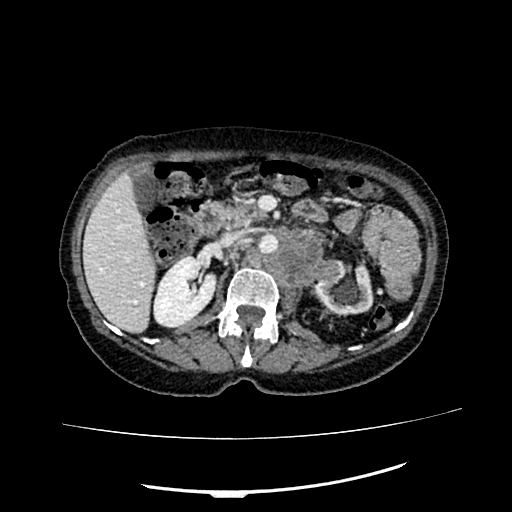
Picture 1: Contrast-enhanced CT, axial slice, soft-tissue window.
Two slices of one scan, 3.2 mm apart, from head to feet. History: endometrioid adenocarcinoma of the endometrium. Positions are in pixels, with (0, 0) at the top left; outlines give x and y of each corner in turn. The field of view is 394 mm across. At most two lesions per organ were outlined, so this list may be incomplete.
The picture shows a retroperitoneal mass, 7.3 cm in long axis; <outline>281 231 313 231 321 236 323 258 338 264 339 270 332 278 320 278 302 287 283 288 272 273 255 266 247 260 246 255 251 249 257 249 263 254 274 251 279 245 278 236</outline>.
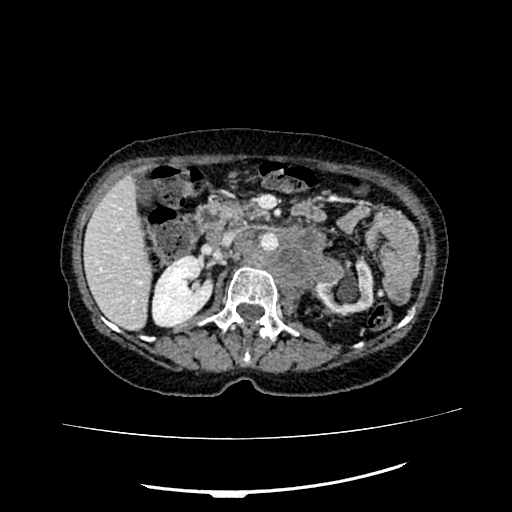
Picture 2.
The picture shows a retroperitoneal mass, 8.4 cm in long axis; <outline>313 228 323 236 322 255 335 261 340 268 338 274 331 280 316 281 304 289 288 291 278 287 269 273 247 264 235 248 235 243 242 233 251 232 255 235 256 244 264 250 270 251 279 245 275 231</outline>.